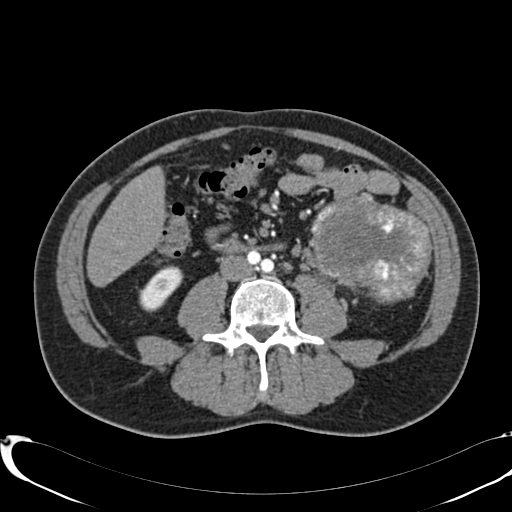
Picture 1: Arterial-phase CT, axial slice, soft-tissue window (W 400, L 40), mean of 3 thin slices.
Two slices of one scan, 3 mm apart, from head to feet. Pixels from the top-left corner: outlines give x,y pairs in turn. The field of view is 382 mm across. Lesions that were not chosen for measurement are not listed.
FINDINGS: Outlined region in the left kidney: 92 mm in long axis, averaging 55 HU; outline (356,198,390,205,418,219,430,238,430,257,427,270,412,295,382,304,366,285,322,272,317,263,312,232,318,213,338,200).
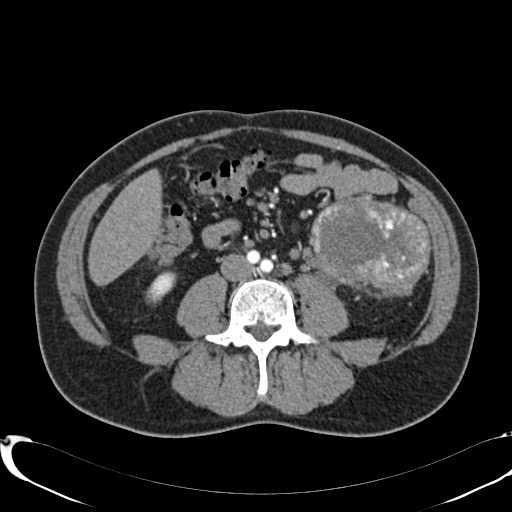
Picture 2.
FINDINGS: The outlined region in the left kidney is seen (91 × 64 mm, about 55 HU); outline (371,199,401,207,420,219,427,230,429,255,426,268,415,280,410,292,400,296,389,294,369,282,328,274,321,268,313,248,312,231,316,216,325,208,345,200).
IMPRESSION: Tissue diagnosis of the tumor in the left kidney: clear cell RCC.